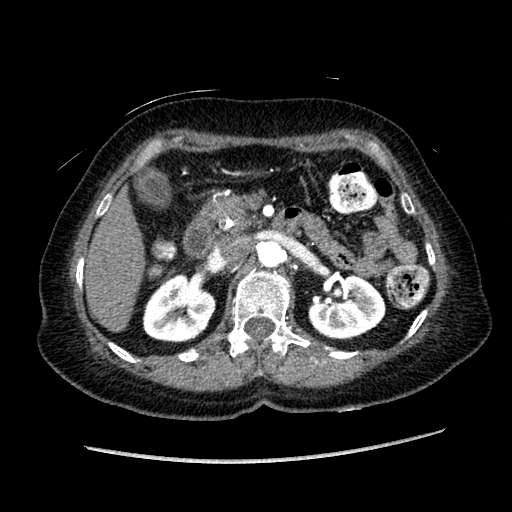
Picture 1: Contrast-enhanced CT, axial slice, soft-tissue window (W 350, L 50).
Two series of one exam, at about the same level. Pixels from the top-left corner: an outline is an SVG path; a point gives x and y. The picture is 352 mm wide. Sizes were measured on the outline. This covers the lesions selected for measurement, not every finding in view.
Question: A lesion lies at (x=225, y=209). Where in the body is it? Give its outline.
Answer: Tumor in the head of the pancreas, 28 × 18 mm, averaging 70 HU; outline M227 196L242 199L247 207L246 215L249 222L248 228L237 231L234 228L236 221L232 217L227 215L222 218L214 213V206L216 201Z.
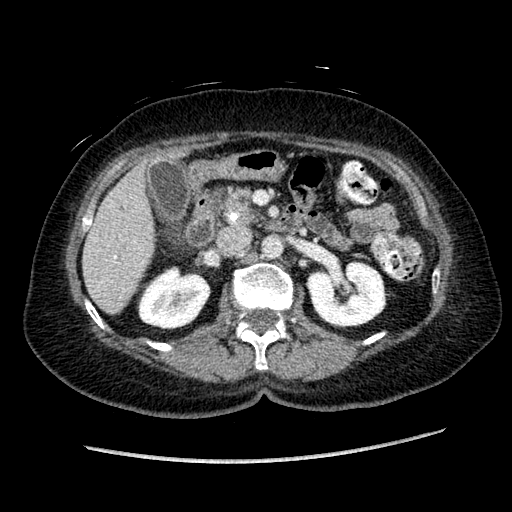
Picture 2: Axial slice of a venous-phase CT, soft-tissue window (W 350, L 50).
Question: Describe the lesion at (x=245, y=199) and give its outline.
Answer: Tumor in the head of the pancreas, 25 × 19 mm, about 95 HU; outline M241 189H247L250 193V198L248 202V208L254 212V215L250 222L240 224L238 223L237 221L236 213L228 209L227 207V201L228 197L236 190Z.
The tumor in the head of the pancreas measures 70 HU on picture 1 and 95 HU on picture 2 (venous phase).
The tumor in the head of the pancreas proved to be ductal adenocarcinoma of the pancreas.